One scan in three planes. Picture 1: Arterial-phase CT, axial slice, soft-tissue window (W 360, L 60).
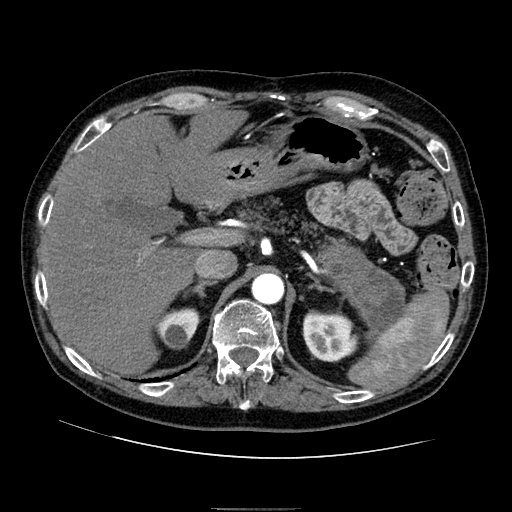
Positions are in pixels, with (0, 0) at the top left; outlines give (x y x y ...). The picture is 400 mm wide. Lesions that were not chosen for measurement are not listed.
A tumor in the pancreas is seen (84 × 41 mm, mean 35 HU); outline (341 241 355 247 371 263 401 284 404 289 404 308 401 317 387 330 380 332 369 329 347 297 324 281 321 274 323 270 317 262 316 255 322 244).
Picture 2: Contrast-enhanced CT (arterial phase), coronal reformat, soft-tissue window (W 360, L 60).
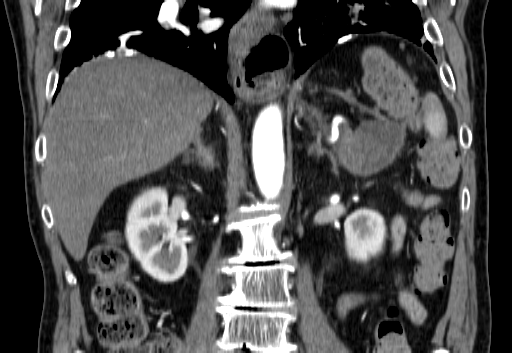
The picture shows a tumor in the pancreas, 61 mm in long axis, averaging 30 HU; outline (361 120 394 120 404 127 404 140 392 162 372 175 363 177 343 168 338 162 335 149 329 147 337 145 342 131 357 129).
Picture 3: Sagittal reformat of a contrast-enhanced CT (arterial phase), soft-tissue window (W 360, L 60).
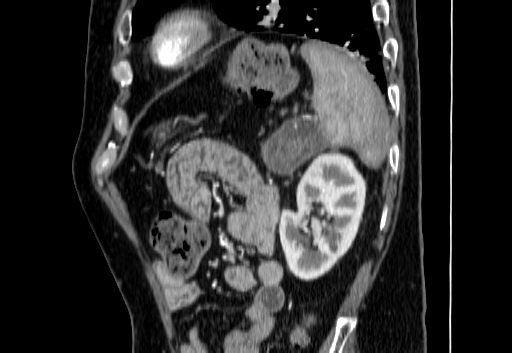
A tumor in the pancreas is seen (55 × 39 mm, about 30 HU); outline (294 115 302 115 317 120 318 129 323 133 322 139 329 148 308 159 289 175 270 173 261 154 265 138 282 124 284 120).
Whole tumor in the pancreas: 86 × 41 mm across and 50 mm from top to bottom; volume about 77 mL.